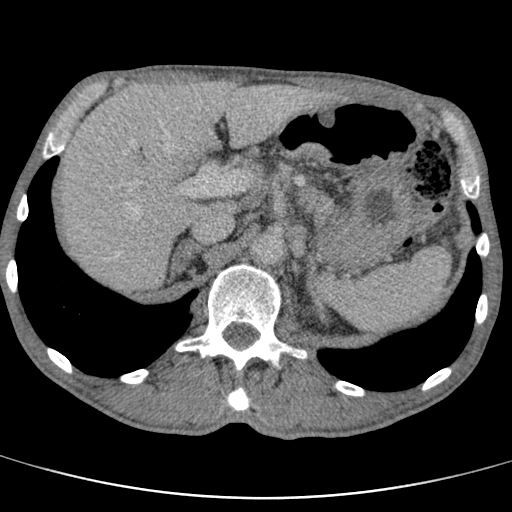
Picture 1: Axial slice of a CT, soft-tissue window.
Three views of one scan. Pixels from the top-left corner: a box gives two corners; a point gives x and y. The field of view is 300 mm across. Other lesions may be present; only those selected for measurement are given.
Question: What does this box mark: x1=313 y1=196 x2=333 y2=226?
Answer: Retroperitoneal lymph node, 11 mm in short axis.
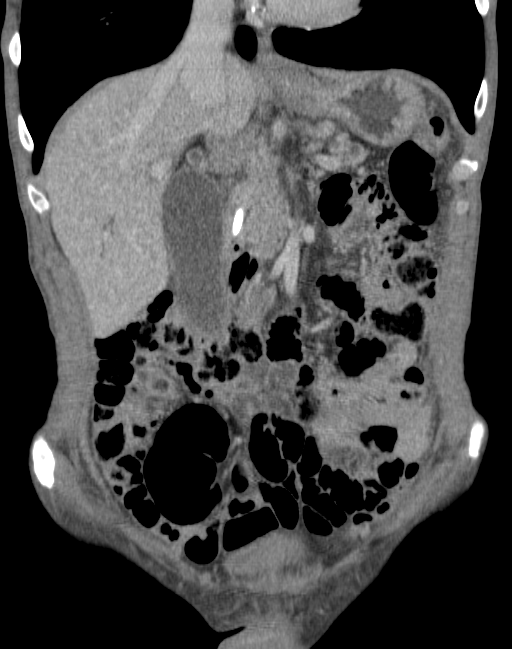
Picture 2: CT, coronal reformat, soft-tissue window.
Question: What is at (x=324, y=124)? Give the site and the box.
Answer: Retroperitoneal lymph node, 10 mm in short axis; box x1=314 y1=120 x2=334 y2=137.
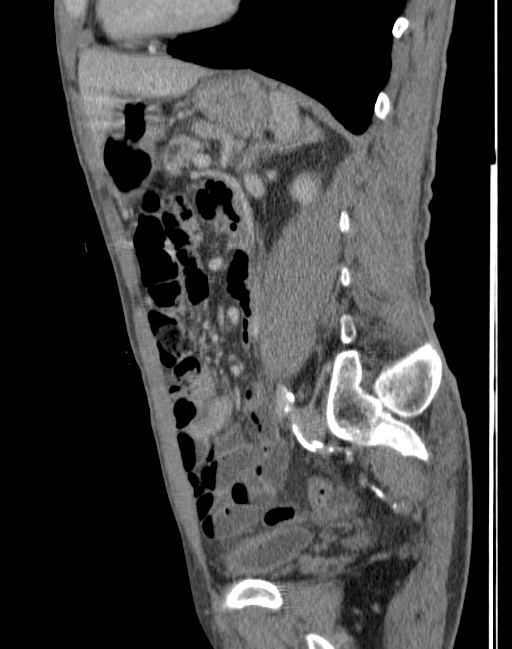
Picture 3: Sagittal reformat of a CT, soft-tissue window.
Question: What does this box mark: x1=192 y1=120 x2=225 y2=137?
Answer: Retroperitoneal lymph node, 20 × 10 mm.
In three dimensions the retroperitoneal lymph node is 19 × 11 mm across and 11 mm from top to bottom, with a volume near 1.3 mL.